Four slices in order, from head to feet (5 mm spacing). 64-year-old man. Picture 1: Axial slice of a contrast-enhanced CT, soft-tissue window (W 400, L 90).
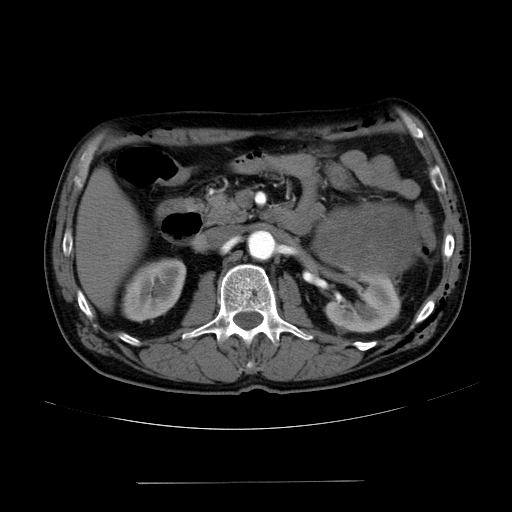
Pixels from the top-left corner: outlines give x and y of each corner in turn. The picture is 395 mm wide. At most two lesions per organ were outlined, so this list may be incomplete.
FINDINGS: A lesion in the left kidney is seen (8.3 cm in long axis, about 40 HU); <outline>370 202 383 202 406 208 415 218 419 235 414 259 410 265 391 273 364 271 329 263 314 253 313 240 320 223 330 212</outline>.
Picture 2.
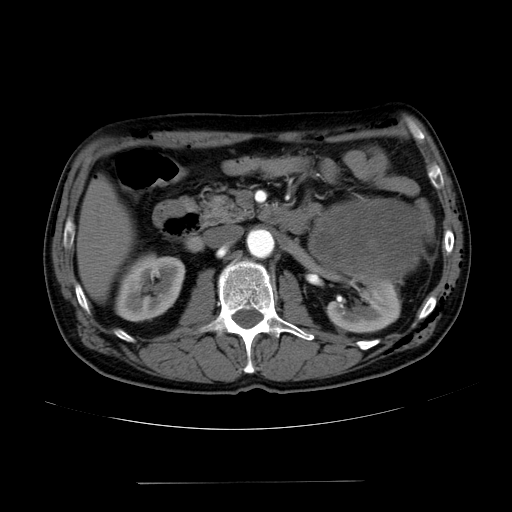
FINDINGS: The picture shows a lesion in the left kidney, 9.2 cm in long axis, averaging 35 HU; <outline>391 199 401 201 415 208 423 219 425 231 422 253 413 270 400 277 372 279 345 273 326 265 310 253 308 239 315 220 326 209 350 200</outline>.
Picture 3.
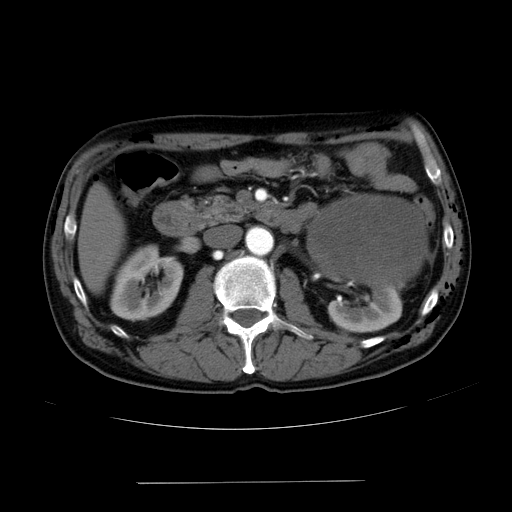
FINDINGS: Lesion in the left kidney: 9.5 × 7.0 cm, averaging 30 HU; <outline>383 194 406 200 422 212 428 234 425 259 413 277 395 284 367 283 332 275 313 261 306 247 308 227 314 215 329 203 351 195</outline>.
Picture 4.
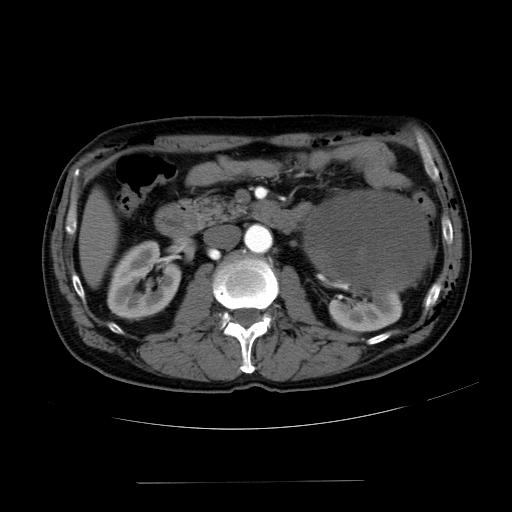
FINDINGS: A lesion in the left kidney is seen (10.2 × 7.8 cm, about 30 HU); <outline>378 189 406 197 423 210 428 222 432 241 432 252 429 264 416 281 398 289 358 286 332 277 320 271 311 263 305 250 303 240 304 225 310 211 338 193 346 191</outline>.